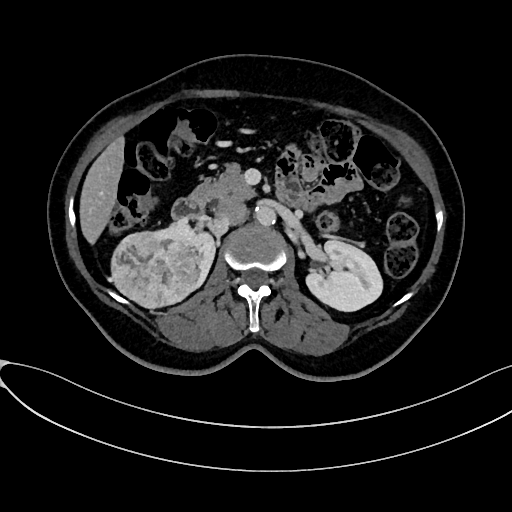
Picture 1: Axial slice of a contrast-enhanced CT (venous phase), soft-tissue window.
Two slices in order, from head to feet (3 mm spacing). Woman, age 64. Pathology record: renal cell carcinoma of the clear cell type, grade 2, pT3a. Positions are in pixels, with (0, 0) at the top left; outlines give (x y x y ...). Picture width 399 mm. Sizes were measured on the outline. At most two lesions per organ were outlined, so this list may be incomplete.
Tumor in the right kidney: 68 × 58 mm; outline (147 232 174 238 186 244 194 263 194 278 190 292 175 302 153 308 144 306 125 295 115 284 111 271 111 259 120 241 131 234).
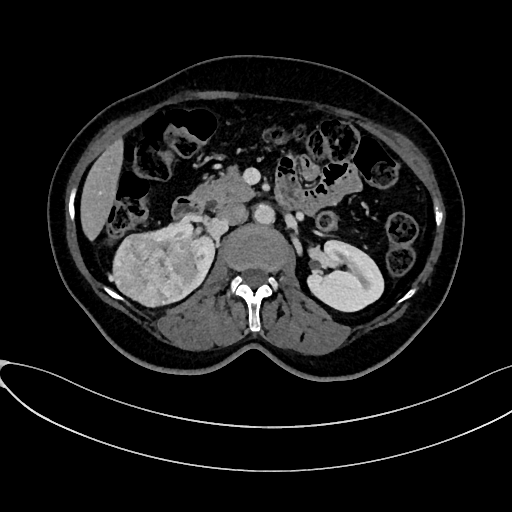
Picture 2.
A tumor in the right kidney is seen (65 × 58 mm); outline (145 234 184 243 192 256 194 267 189 291 181 298 155 306 146 306 120 291 113 278 112 264 117 249 126 236).